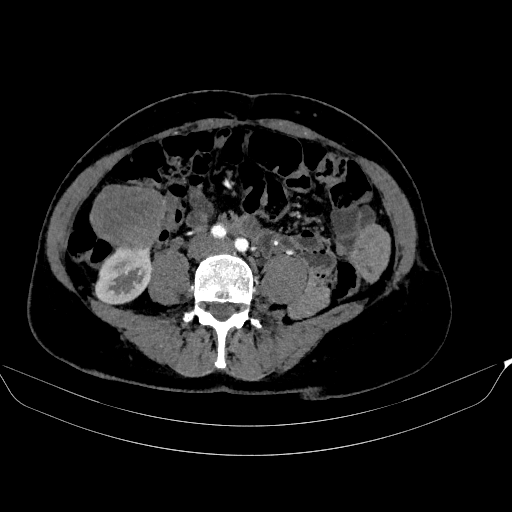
Picture 1: Axial slice of a contrast-enhanced CT (arterial phase), soft-tissue window (W 300, L 70).
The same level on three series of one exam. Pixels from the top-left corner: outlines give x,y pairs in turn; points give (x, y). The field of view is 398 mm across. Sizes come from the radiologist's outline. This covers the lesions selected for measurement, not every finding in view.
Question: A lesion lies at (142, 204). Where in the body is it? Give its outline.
Answer: Tumor in the right kidney, 61 × 53 mm, mean 45 HU; outline (118,184,143,187,162,195,164,213,157,236,151,244,140,248,127,247,96,235,91,225,90,214,95,198,106,186).
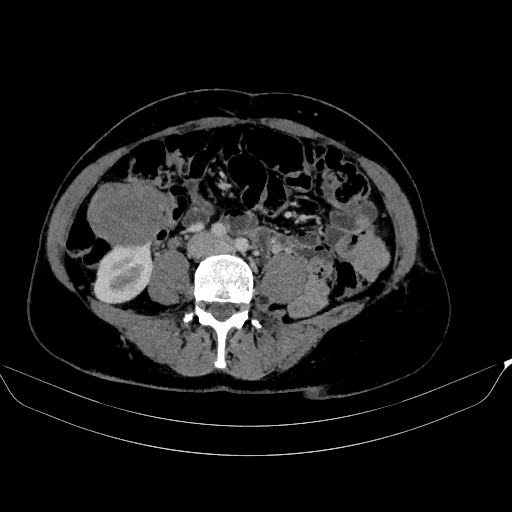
Picture 2: Contrast-enhanced CT (venous phase), axial slice, soft-tissue window (W 300, L 70).
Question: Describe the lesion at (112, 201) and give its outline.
Answer: Tumor in the right kidney, 63 mm in long axis, mean 50 HU; outline (114,183,138,184,164,194,166,205,150,239,139,244,122,244,103,239,95,234,89,221,88,210,93,196,101,186).
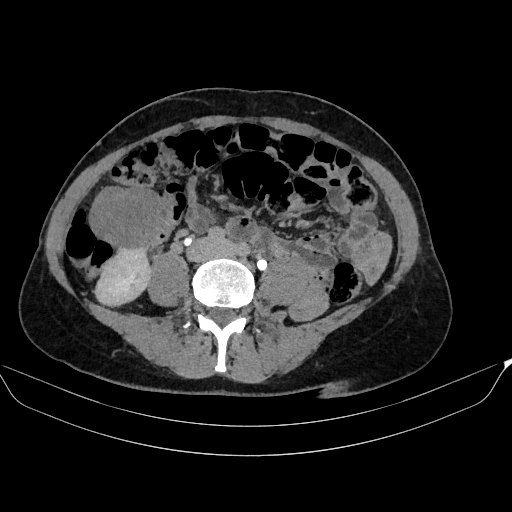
Picture 3: Delayed-phase CT, axial slice, soft-tissue window (W 350, L 50).
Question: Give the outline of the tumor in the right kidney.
Answer: Outline (112,187,139,188,160,196,164,204,164,220,160,233,148,245,134,249,114,245,99,238,90,225,89,216,100,191), 61 mm in long axis, mean 35 HU.
The tumor in the right kidney measures 45 HU on picture 1 (arterial phase), 50 HU on picture 2 (venous phase) and 35 HU on picture 3 (delayed phase).
The tumor in the right kidney proved to be clear cell renal cell carcinoma.